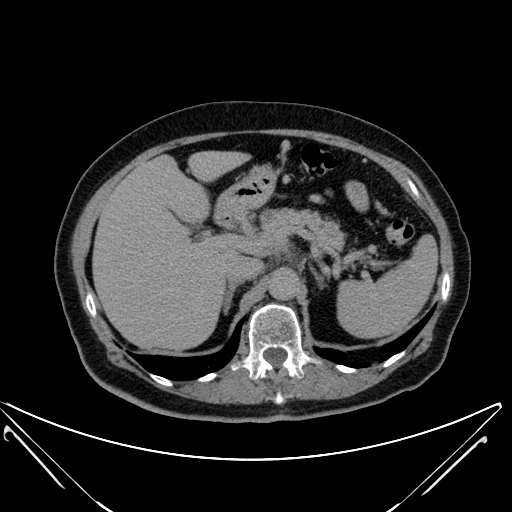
TECHNIQUE: Axial slice of a contrast-enhanced CT, soft-tissue window (W 350, L 50), mean of 3 thin slices.
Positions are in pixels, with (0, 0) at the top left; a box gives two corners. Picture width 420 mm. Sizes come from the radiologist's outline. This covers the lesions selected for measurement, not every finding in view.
FINDINGS: The region outlined for the tumor in the pancreas is seen; box x1=264 y1=211 x2=273 y2=222.